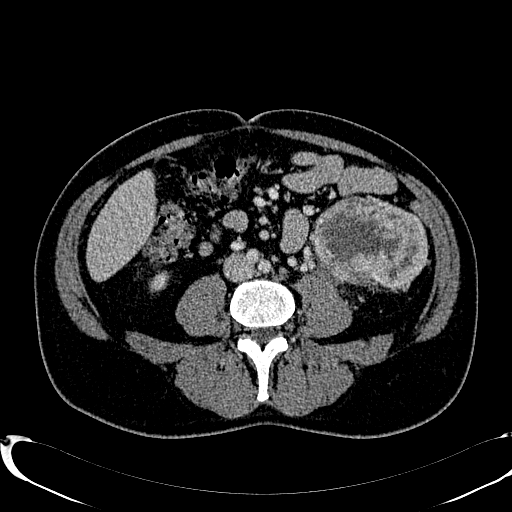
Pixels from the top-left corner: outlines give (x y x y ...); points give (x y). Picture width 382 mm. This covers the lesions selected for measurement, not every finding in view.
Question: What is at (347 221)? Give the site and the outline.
Answer: Region outlined for the tumor in the left kidney, 87 × 68 mm, averaging 65 HU; outline (367 195 413 214 422 224 426 239 426 259 422 269 406 290 399 291 368 280 342 281 332 278 320 263 315 244 315 226 323 210 346 197).
Pathology of the tumor in the left kidney: clear cell RCC.
Contrast-enhanced CT (venous phase), axial slice, soft-tissue window (W 300, L 70).